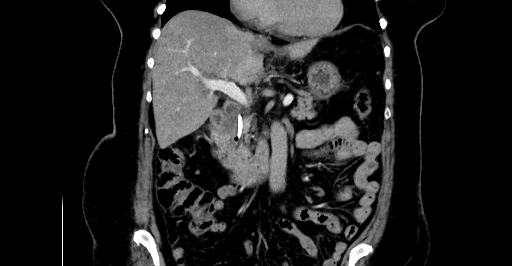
Coronal reformat of a contrast-enhanced CT, soft-tissue window.
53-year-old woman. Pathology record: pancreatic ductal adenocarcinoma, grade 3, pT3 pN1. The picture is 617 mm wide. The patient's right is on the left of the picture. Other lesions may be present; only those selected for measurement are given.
Measured lesion:
- Pancreatic head mass: 3.0 × 2.4 cm